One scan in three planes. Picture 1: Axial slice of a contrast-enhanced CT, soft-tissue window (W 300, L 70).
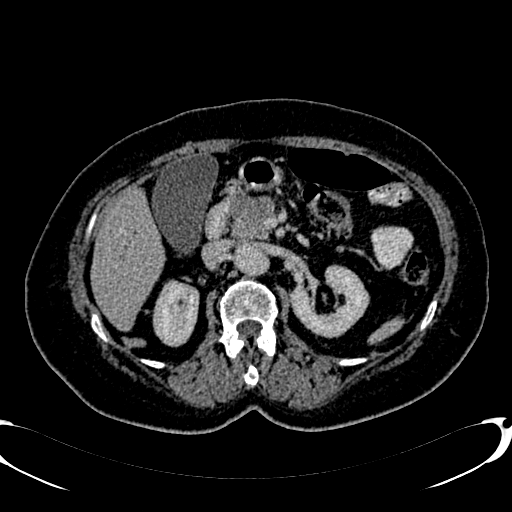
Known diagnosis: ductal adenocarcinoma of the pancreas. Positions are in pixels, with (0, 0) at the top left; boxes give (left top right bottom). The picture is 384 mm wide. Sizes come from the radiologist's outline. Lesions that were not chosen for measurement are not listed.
Pancreatic head mass: 3.5 cm in long axis; box (228 192 273 228).
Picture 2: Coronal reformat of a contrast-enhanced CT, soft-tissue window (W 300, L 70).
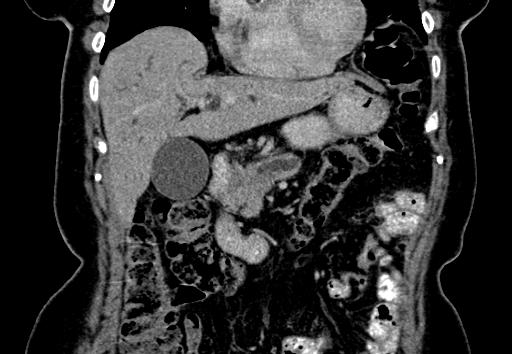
The picture shows a pancreatic head mass, 3.7 × 2.5 cm; box (228 168 276 200).
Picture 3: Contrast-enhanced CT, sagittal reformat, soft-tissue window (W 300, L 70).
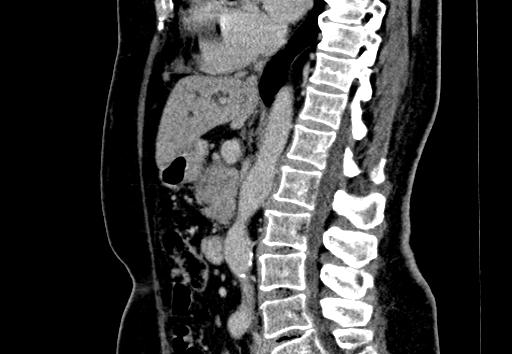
The picture shows a pancreatic head mass, 3.2 cm in long axis; box (193 168 227 200).
Whole pancreatic head mass: 3.5 × 2.5 cm across and 2.5 cm from top to bottom; volume about 11 mL.